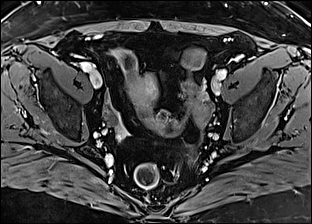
Picture 1: Fat-suppressed T1-weighted MRI, axial slice.
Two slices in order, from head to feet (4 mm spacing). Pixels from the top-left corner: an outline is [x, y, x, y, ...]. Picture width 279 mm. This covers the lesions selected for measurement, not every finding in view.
- Uterus: 3.7 × 2.9 cm; outline [149, 72, 154, 74, 156, 77, 158, 95, 153, 109, 148, 112, 144, 112, 134, 107, 126, 87, 130, 78, 142, 77]
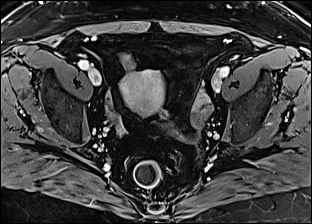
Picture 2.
- Tumor-bearing uterus: 4.4 × 4.1 cm; outline [157, 70, 162, 74, 164, 84, 161, 105, 150, 115, 139, 115, 126, 105, 120, 91, 120, 82, 123, 76, 132, 72]
Tissue diagnosis of the tumor in the uterus: endometrial carcinoma, endometrioid type.